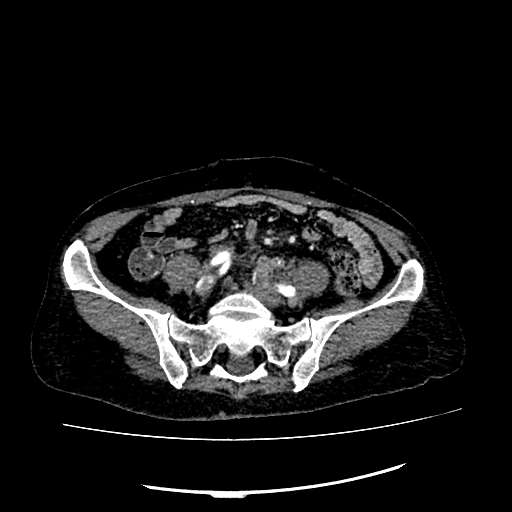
Picture 1: Axial slice of a contrast-enhanced CT, soft-tissue window (W 300, L 70).
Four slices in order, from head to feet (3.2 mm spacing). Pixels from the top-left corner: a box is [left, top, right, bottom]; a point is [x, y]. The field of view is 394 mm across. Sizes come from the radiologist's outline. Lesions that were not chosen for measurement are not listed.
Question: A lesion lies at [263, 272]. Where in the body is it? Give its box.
Answer: Edge of the pelvic mass, 27 × 15 mm; box [253, 256, 285, 278].
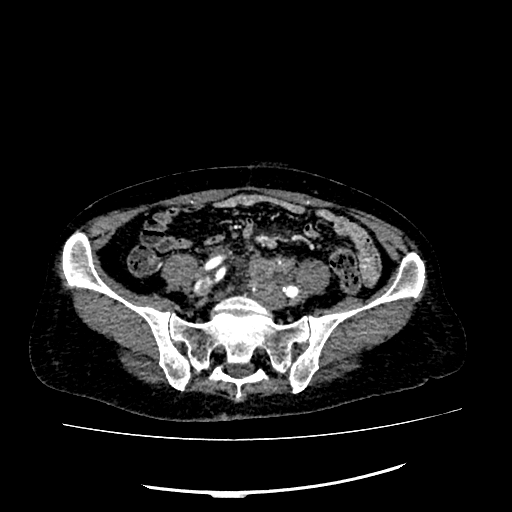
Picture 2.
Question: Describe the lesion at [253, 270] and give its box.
Answer: Outer part of the pelvic mass, 34 × 19 mm; box [249, 256, 290, 284].
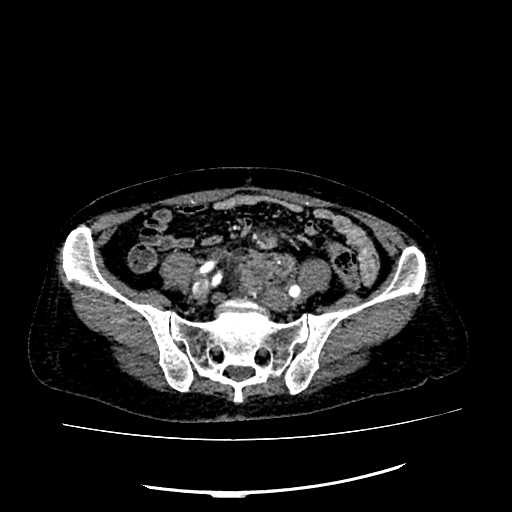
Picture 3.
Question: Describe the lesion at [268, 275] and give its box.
Answer: Outer part of the pelvic mass, 46 × 22 mm; box [239, 254, 293, 291].
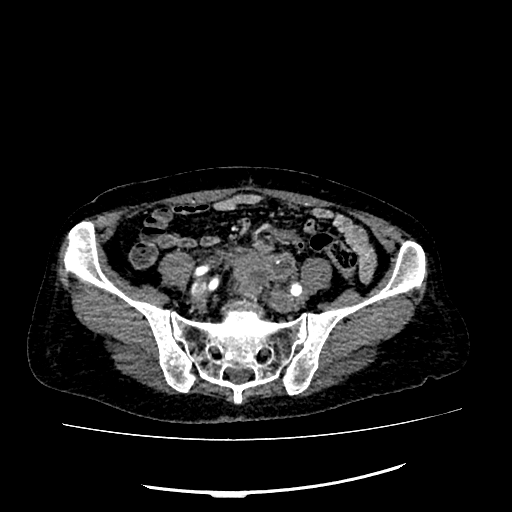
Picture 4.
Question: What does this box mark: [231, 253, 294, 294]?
Answer: Pelvic mass, 51 × 25 mm.